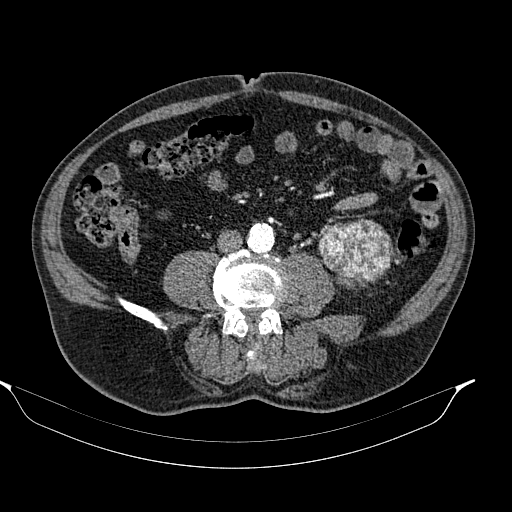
Picture 1: Arterial-phase CT, axial slice, soft-tissue window (W 400, L 40).
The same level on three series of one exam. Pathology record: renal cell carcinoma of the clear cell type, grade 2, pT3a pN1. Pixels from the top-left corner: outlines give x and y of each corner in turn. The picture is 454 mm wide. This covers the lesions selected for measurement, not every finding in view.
FINDINGS: Left renal mass: 6.7 × 5.4 cm, mean 90 HU; <outline>343 220 370 220 383 229 391 245 389 265 382 276 374 279 360 279 339 273 325 265 320 256 321 233</outline>.
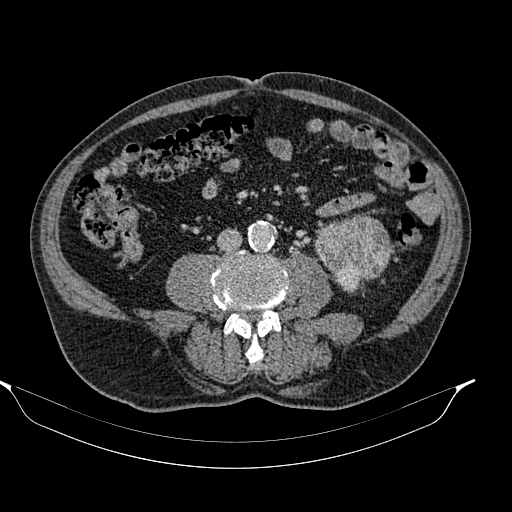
Picture 2: Contrast-enhanced CT (venous phase), axial slice, soft-tissue window (W 400, L 40).
FINDINGS: A left renal mass is seen (6.8 × 5.8 cm, averaging 65 HU); <outline>358 215 374 217 384 226 390 241 389 256 383 271 370 278 327 267 317 254 315 245 321 225</outline>.
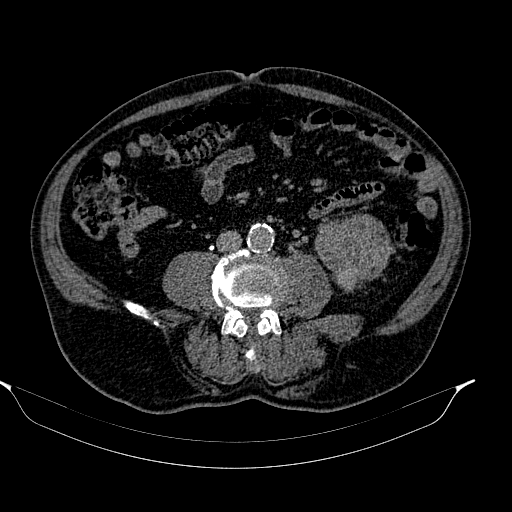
Picture 3: Axial slice of a contrast-enhanced CT, soft-tissue window (W 400, L 90).
FINDINGS: Left renal mass: 6.9 cm in long axis, averaging 55 HU; <outline>363 214 379 220 386 229 390 243 390 255 382 271 375 277 368 278 349 268 331 268 323 265 315 246 316 233 322 223 329 221 340 222</outline>.
Mean attenuation of the left renal mass: 90 HU on picture 1 (arterial phase), 65 HU on picture 2 (venous phase) and 55 HU on picture 3.